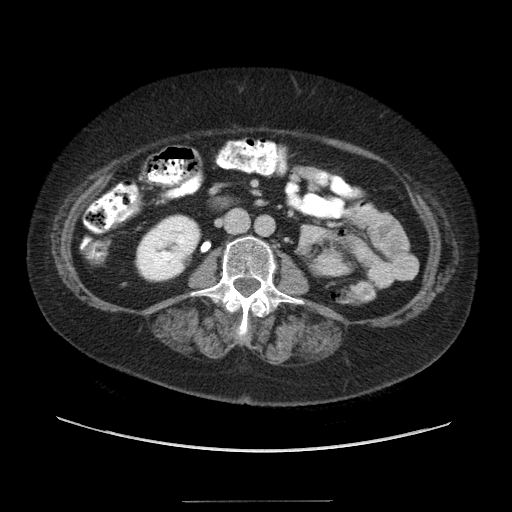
Contrast-enhanced CT, axial slice, soft-tissue window (W 400, L 40).
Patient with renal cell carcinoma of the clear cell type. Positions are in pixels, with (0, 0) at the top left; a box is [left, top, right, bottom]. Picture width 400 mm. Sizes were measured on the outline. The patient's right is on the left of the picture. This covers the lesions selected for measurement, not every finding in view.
- Lesion in the right kidney: 1.0 cm in long axis, about 45 HU; box [181, 254, 191, 265]